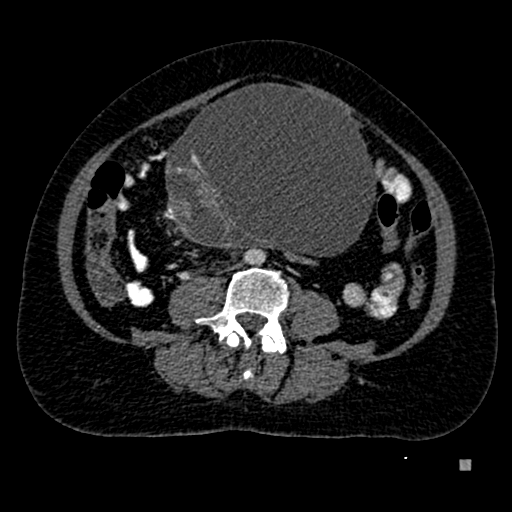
Picture 1: Axial slice of a venous-phase CT, soft-tissue window (W 450, L 110).
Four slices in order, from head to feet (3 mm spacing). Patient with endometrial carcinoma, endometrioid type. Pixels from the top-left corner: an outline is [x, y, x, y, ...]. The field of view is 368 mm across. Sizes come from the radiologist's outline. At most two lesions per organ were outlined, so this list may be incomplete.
- Uterus (wall and tumor together): 151 mm in long axis, about 20 HU; outline [277, 83, 311, 92, 346, 111, 362, 138, 374, 181, 374, 198, 366, 223, 353, 244, 333, 255, 316, 256, 264, 245, 233, 248, 214, 246, 196, 240, 184, 232, 172, 215, 166, 197, 168, 159, 170, 150, 200, 108, 237, 89, 255, 84]
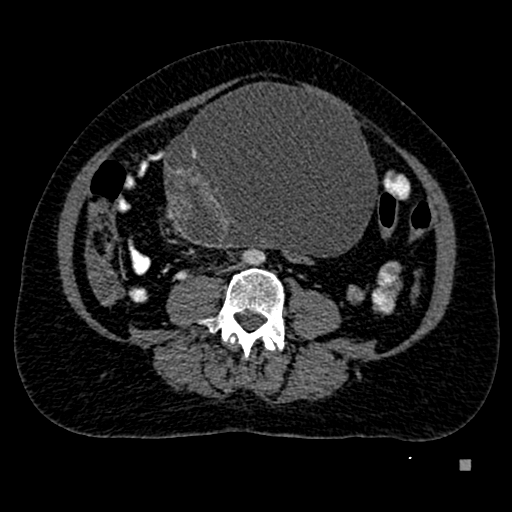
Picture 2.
- Uterus (wall and tumor together): 154 mm in long axis, averaging 20 HU; outline [266, 83, 278, 83, 310, 91, 344, 110, 359, 129, 370, 155, 375, 179, 375, 199, 366, 226, 355, 243, 343, 253, 317, 256, 262, 245, 210, 246, 192, 240, 182, 232, 170, 214, 165, 198, 165, 163, 169, 148, 195, 112, 235, 89]
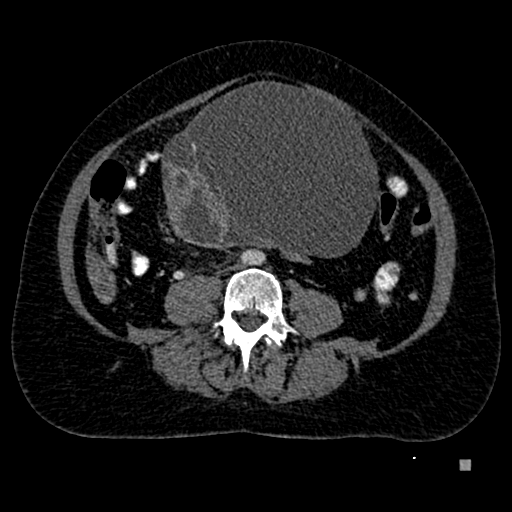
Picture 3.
- Uterus (wall and tumor together): 156 mm in long axis, mean 20 HU; outline [254, 83, 279, 83, 316, 93, 348, 112, 360, 130, 372, 158, 376, 178, 376, 200, 367, 228, 356, 245, 345, 254, 326, 257, 258, 245, 209, 247, 191, 241, 179, 232, 168, 214, 163, 190, 163, 160, 166, 149, 197, 109, 233, 89]
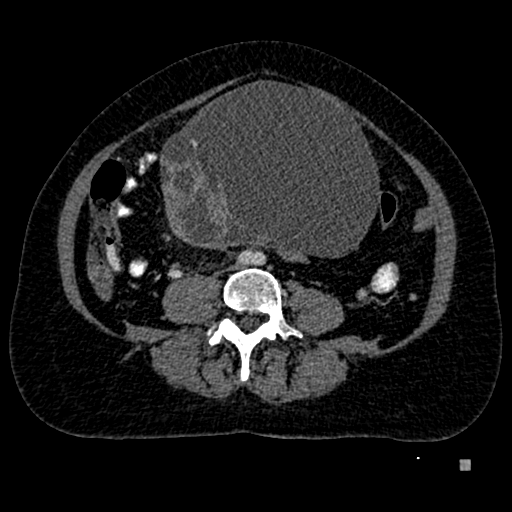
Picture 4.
- Uterus (wall and tumor together): 159 mm in long axis, averaging 20 HU; outline [254, 82, 276, 82, 302, 88, 342, 107, 360, 128, 373, 157, 377, 177, 377, 202, 360, 242, 343, 256, 323, 257, 246, 244, 208, 248, 190, 242, 176, 233, 167, 215, 161, 184, 161, 158, 164, 147, 198, 108, 234, 88]